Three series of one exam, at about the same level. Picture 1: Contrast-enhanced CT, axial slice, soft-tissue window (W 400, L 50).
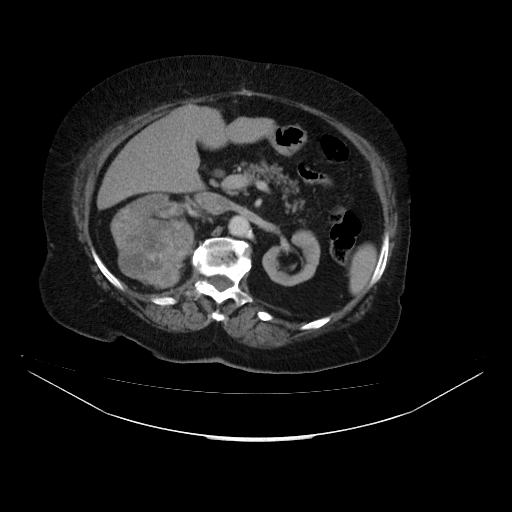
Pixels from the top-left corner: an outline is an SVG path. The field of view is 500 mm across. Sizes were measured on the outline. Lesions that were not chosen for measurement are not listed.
The picture shows the outlined region in the right kidney, 9.2 cm in long axis, about 40 HU; outline M154 193H161L167 198V202L160 210L161 217L169 222H182L192 228L194 236L191 249L184 258L178 279L165 286H157L125 274L119 265V255L111 232L112 221L123 207L139 198Z. Venous tumor thrombus: 3.3 × 2.0 cm, averaging 50 HU; outline M199 192H210L219 195L225 207L223 212L220 214H215L209 212L195 202L194 198V194Z.
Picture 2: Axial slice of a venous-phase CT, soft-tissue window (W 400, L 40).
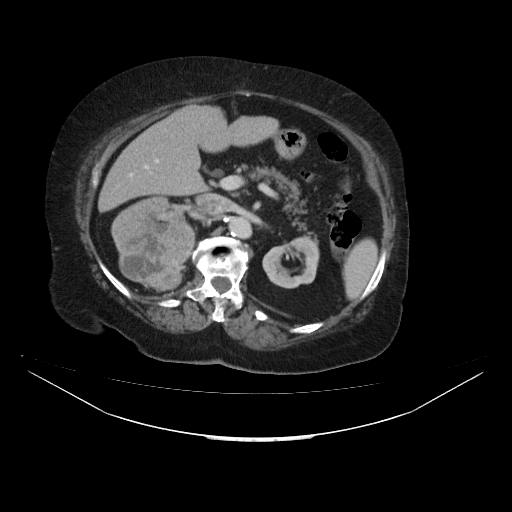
The picture shows the outlined region in the right kidney, 9.2 × 8.1 cm, averaging 55 HU; outline M155 197L166 198L171 209L181 213L193 233L191 251L179 266V283L163 290L132 280L120 272V253L112 234L113 221L120 211L139 201Z. The outer part of the venous tumor thrombus is seen (2.6 cm in long axis); outline M206 194L211 195L220 201V207L214 213L207 212L196 203L195 200L196 196Z.
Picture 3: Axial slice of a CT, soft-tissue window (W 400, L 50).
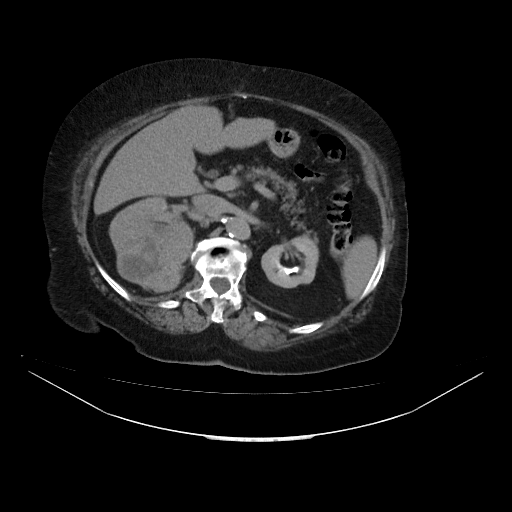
The outlined region in the right kidney is seen (9.3 × 7.7 cm, about 40 HU); outline M145 199L162 200L166 206L165 219L169 223L187 225L191 231L192 245L185 253L179 281L168 291L149 289L121 276L116 265L118 254L109 236L113 217L126 206Z. Tumor inside the inferior vena cava: 2.8 × 1.9 cm, mean 50 HU; outline M197 195H212L218 199L219 209L216 213L208 214L197 209L192 200Z.
Mean attenuation of the outlined region in the right kidney: 40 HU on picture 1, 55 HU on picture 2 (venous phase) and 40 HU on picture 3.
Pathology of the tumor in the right kidney: clear cell renal cell carcinoma.